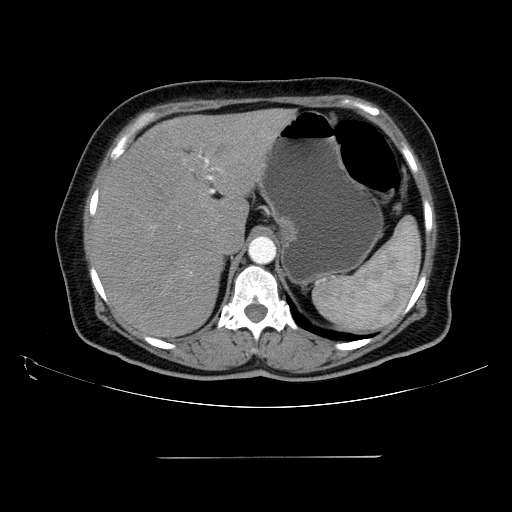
Contrast-enhanced CT, axial slice, soft-tissue window (W 350, L 50).
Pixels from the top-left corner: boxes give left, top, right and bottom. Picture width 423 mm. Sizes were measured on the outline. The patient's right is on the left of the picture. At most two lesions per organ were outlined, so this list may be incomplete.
- Hepatic lesion: 17 mm in long axis; <box>154 123 171 142</box>